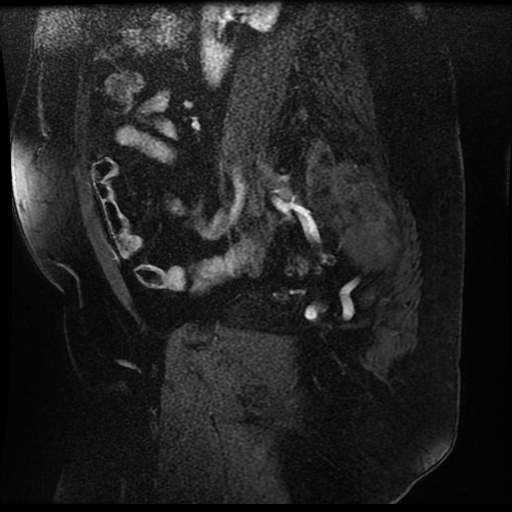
Picture 1: Sagittal slice of a post-contrast fat-suppressed T1-weighted MRI.
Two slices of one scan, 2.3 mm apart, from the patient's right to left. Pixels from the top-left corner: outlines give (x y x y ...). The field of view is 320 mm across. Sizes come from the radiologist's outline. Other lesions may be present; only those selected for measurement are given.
- Outer part of the uterus: 2.1 cm in long axis; outline (256 244 260 245 263 250 263 262 260 274 255 277 248 272 245 257 249 247)
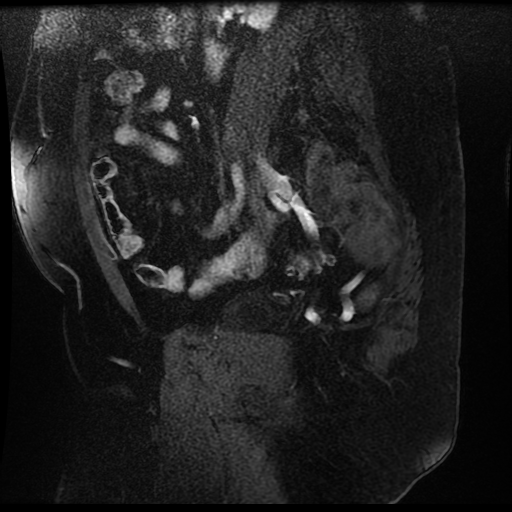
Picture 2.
- Uterus: 2.4 cm in long axis; outline (252 240 257 240 262 242 267 252 267 264 264 272 257 277 250 277 246 274 242 260 242 252 246 241)